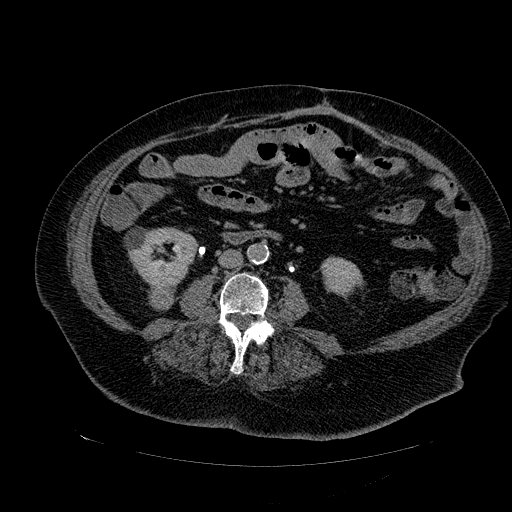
Picture 1: Axial slice of a contrast-enhanced CT (delayed phase), soft-tissue window, mean of 5 thin slices.
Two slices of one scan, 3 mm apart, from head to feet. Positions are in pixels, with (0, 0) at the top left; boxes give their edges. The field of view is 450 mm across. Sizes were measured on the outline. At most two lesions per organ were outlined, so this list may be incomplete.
[{"finding": "mass in the right kidney", "details": "24 × 22 mm", "box": "(left=149, top=286, right=173, bottom=310)"}]
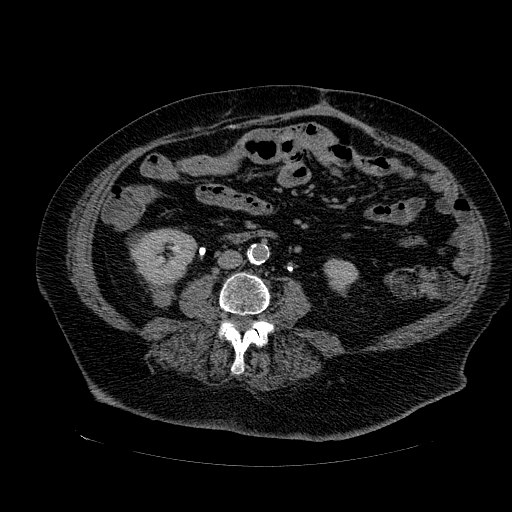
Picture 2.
[{"finding": "edge of the mass in the right kidney", "details": "17 × 17 mm", "box": "(left=152, top=290, right=171, bottom=307)"}]
The mass in the right kidney proved to be clear cell RCC.